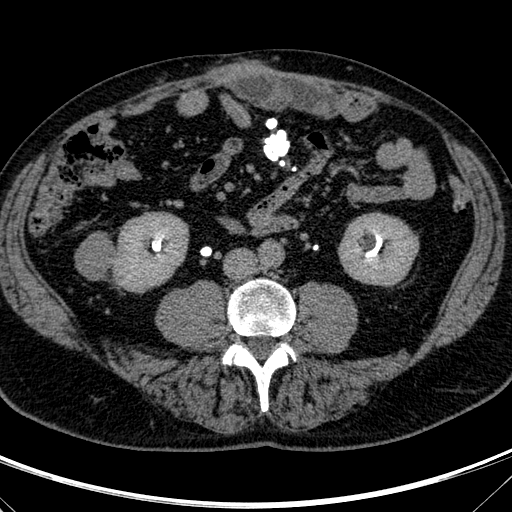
Axial slice of a delayed-phase CT, soft-tissue window (W 360, L 60).
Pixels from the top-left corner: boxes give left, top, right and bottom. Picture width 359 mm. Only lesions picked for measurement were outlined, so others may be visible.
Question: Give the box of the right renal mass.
Answer: <box>75 231 116 280</box>, 36 mm in long axis.
The right renal mass proved to be clear cell RCC.